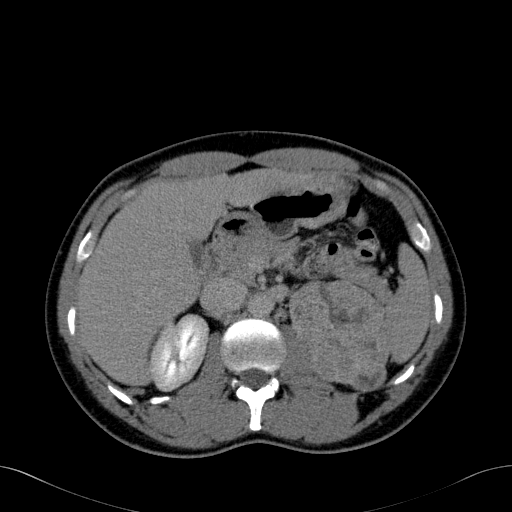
Picture 1: Axial slice of a contrast-enhanced CT (delayed phase), soft-tissue window.
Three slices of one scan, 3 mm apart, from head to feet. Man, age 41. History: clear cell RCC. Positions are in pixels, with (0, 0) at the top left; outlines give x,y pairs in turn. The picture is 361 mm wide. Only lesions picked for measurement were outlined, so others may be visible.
FINDINGS: A left renal mass is seen (89 × 65 mm); outline (319,281,344,281,358,286,377,302,384,314,389,348,385,361,385,378,382,384,371,390,358,390,321,377,301,356,291,318,290,301,301,286).
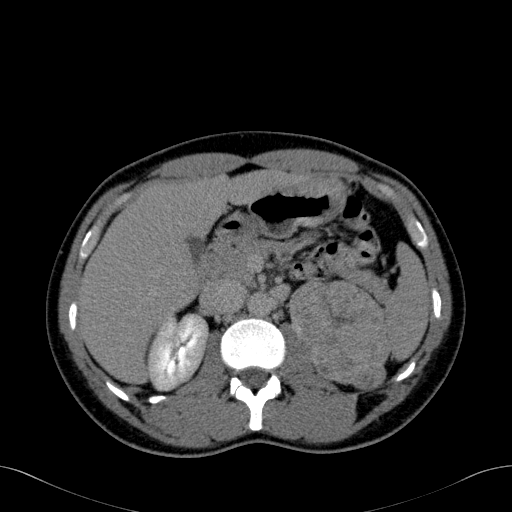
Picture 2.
FINDINGS: A left renal mass is seen (90 × 64 mm); outline (312,281,347,281,363,289,381,308,390,350,383,365,386,375,380,386,367,390,340,383,321,375,302,355,298,343,299,330,290,306,291,296,300,286).
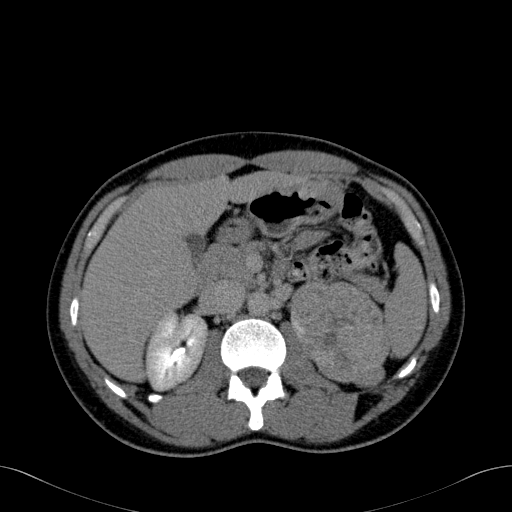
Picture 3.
FINDINGS: Left renal mass: 87 × 60 mm; outline (344,282,364,292,378,309,389,348,382,364,383,376,377,384,364,386,331,378,304,353,300,343,302,330,292,311,292,298,302,286,311,283).